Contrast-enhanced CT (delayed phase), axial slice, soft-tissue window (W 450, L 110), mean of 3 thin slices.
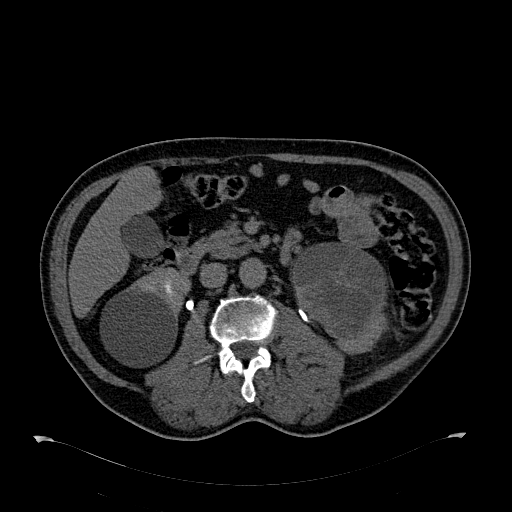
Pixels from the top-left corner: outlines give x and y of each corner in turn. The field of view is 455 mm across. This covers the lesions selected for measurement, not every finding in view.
- Left renal mass: 9.5 × 8.2 cm, about 25 HU; <outline>326 241 344 241 354 245 382 265 388 275 387 291 374 325 364 336 350 344 330 338 308 316 292 285 291 265 302 251</outline>
The left renal mass proved to be clear cell RCC.